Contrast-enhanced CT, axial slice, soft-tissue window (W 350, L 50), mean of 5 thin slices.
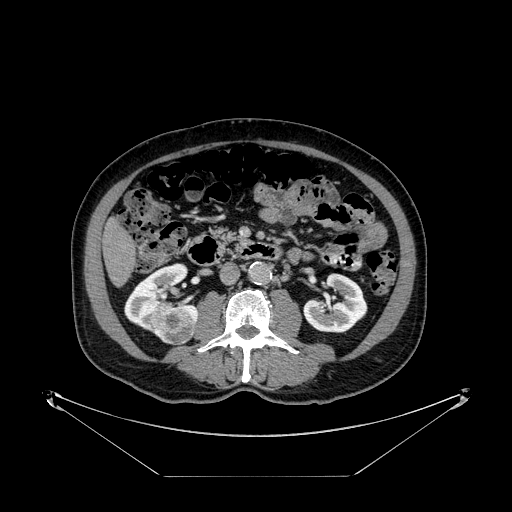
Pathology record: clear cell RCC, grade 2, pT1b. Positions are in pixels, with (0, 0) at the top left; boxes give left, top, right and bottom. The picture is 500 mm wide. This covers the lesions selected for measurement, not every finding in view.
FINDINGS: The picture shows a right renal mass, 47 × 39 mm, about 95 HU; <box>151 301 194 343</box>.